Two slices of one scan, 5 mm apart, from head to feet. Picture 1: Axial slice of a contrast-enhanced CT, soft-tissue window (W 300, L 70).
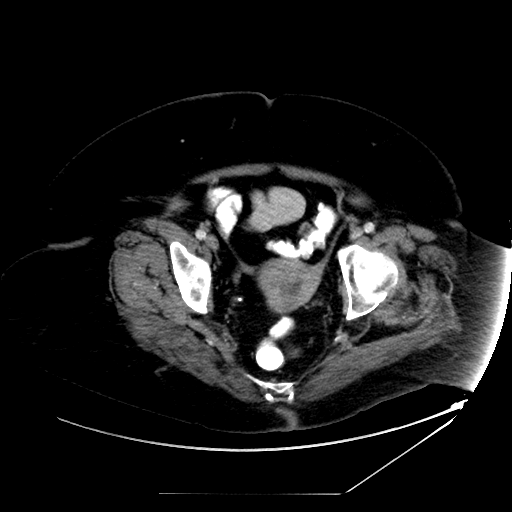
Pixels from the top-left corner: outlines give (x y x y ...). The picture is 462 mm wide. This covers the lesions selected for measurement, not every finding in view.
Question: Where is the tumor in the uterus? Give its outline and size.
Answer: Outline (299 277 302 278 304 285 300 297 291 304 283 303 277 292 275 284 276 281 282 278 293 279), 28 × 26 mm.
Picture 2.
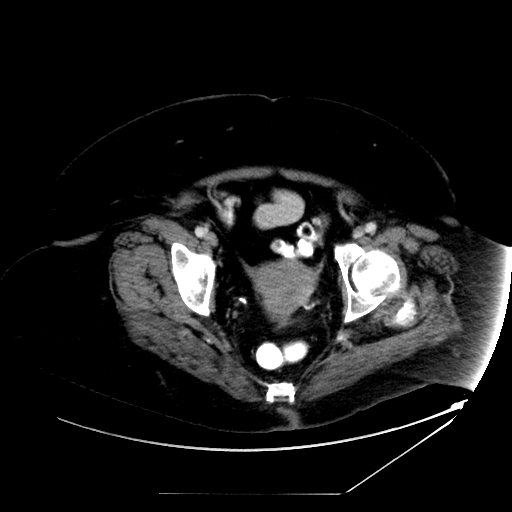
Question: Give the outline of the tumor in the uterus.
Answer: Outline (288 287 297 288 297 293 292 302 287 305 282 305 280 300 280 291), 20 × 14 mm.